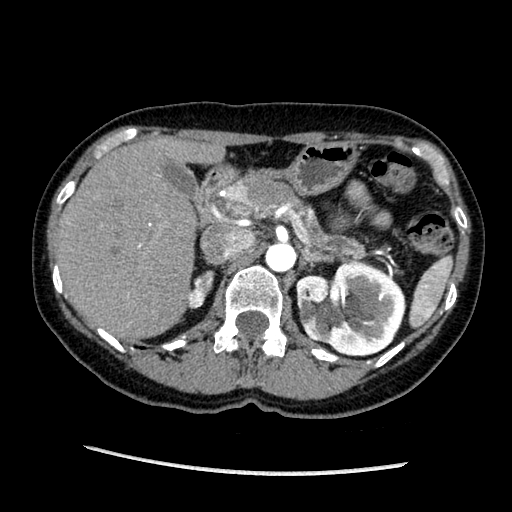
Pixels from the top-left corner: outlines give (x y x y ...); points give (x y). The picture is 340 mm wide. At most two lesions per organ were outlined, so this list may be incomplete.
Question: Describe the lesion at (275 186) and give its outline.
Answer: Pancreatic body mass, 3.2 × 2.0 cm; outline (255 175 271 176 289 184 292 188 293 195 286 202 276 205 261 205 251 200 248 193 247 182).
The pancreatic body mass proved to be pancreatic ductal adenocarcinoma.
Contrast-enhanced CT (arterial phase), axial slice, soft-tissue window.